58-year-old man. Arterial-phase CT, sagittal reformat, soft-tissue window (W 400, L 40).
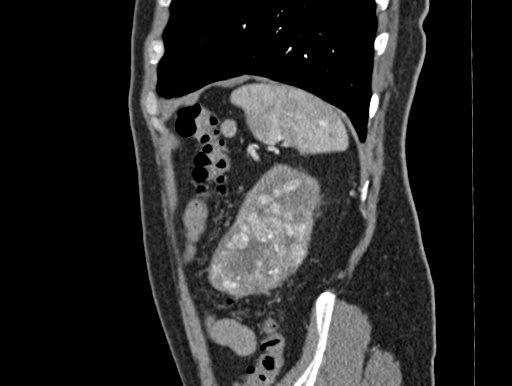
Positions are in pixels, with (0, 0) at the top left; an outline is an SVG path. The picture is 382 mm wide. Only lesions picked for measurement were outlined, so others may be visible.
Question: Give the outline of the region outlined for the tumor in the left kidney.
Answer: Outline M284 164L314 178L322 196L312 211L314 224L308 237L310 243L306 245L308 251L289 278L269 291L242 297L224 294L213 286L207 276L210 275L207 270L221 237L231 227L246 194L258 177L272 166Z, 111 × 63 mm, mean 70 HU.
Tissue diagnosis of the tumor in the left kidney: clear cell renal cell carcinoma.